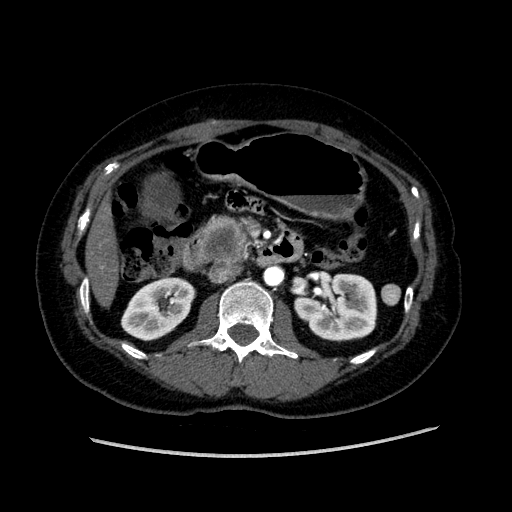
Picture 1: Axial slice of a contrast-enhanced CT, soft-tissue window (W 450, L 110). 373 mm wide.
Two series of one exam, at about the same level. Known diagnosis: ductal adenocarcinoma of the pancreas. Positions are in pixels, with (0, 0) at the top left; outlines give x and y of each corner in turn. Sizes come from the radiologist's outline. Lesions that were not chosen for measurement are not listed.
FINDINGS: The picture shows a mass in the head of the pancreas, 26 × 19 mm, about 45 HU; <outline>222 227 234 230 238 238 236 248 225 254 218 256 214 256 206 252 206 244 211 235 215 230</outline>.
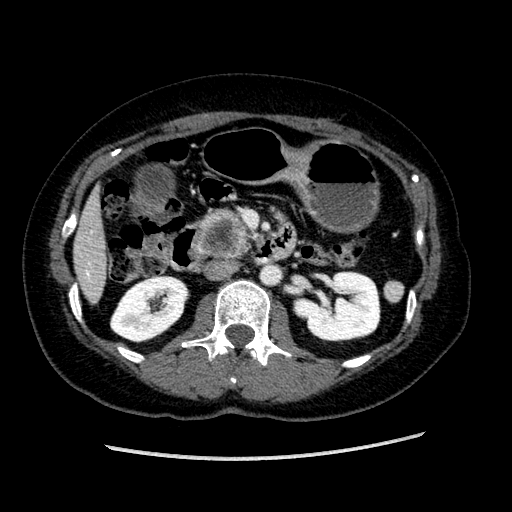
Picture 2: Axial slice of a venous-phase CT, soft-tissue window (W 400, L 90). 358 mm wide.
FINDINGS: A mass in the head of the pancreas is seen (26 × 24 mm, mean 45 HU); <outline>230 220 235 225 238 236 237 244 234 250 229 253 221 253 208 249 204 245 204 238 210 226 220 221</outline>.
Mean attenuation of the mass in the head of the pancreas: 45 HU on picture 1 and 45 HU on picture 2 (venous phase).